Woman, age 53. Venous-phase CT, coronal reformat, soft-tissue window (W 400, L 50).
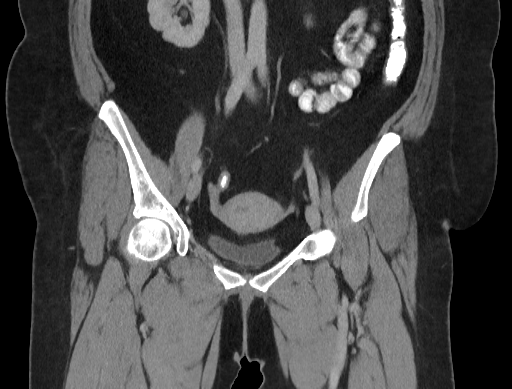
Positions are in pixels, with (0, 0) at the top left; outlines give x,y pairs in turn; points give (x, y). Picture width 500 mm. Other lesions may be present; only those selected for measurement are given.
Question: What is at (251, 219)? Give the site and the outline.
Answer: Uterus with the tumor inside it, 71 × 41 mm, mean 65 HU; outline (252,191,275,200,282,206,284,213,288,214,271,228,251,233,239,233,216,216,235,195).
The tumor in the uterus proved to be endometrial carcinoma, endometrioid type.